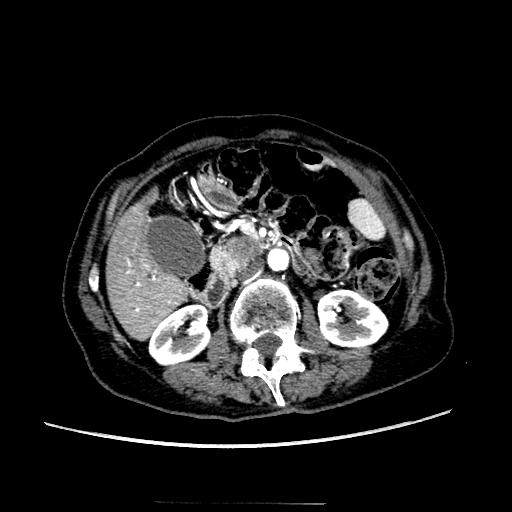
Picture 1: Contrast-enhanced CT, axial slice, soft-tissue window (W 300, L 70).
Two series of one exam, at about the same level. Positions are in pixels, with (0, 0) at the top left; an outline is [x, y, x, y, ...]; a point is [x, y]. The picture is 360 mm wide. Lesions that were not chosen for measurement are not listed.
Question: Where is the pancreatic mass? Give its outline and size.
Answer: Outline [245, 237, 253, 239, 257, 245, 255, 256, 250, 259, 241, 259, 232, 255, 229, 247, 234, 238], 20 mm in long axis, mean 80 HU.
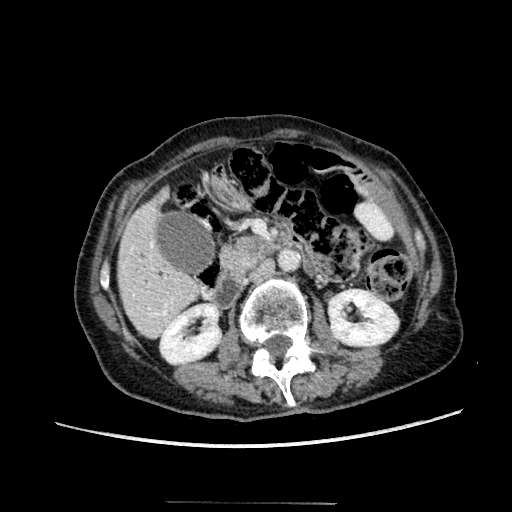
Picture 2: Axial slice of a contrast-enhanced CT (venous phase), soft-tissue window (W 350, L 50).
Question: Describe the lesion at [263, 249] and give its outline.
Answer: Pancreatic mass, 18 × 17 mm, about 80 HU; outline [259, 235, 265, 237, 269, 244, 268, 252, 261, 257, 254, 257, 250, 255, 245, 247, 245, 243, 249, 237].
Mean attenuation of the pancreatic mass: 80 HU on picture 1 and 80 HU on picture 2 (venous phase).
The pancreatic mass proved to be ductal adenocarcinoma of the pancreas.